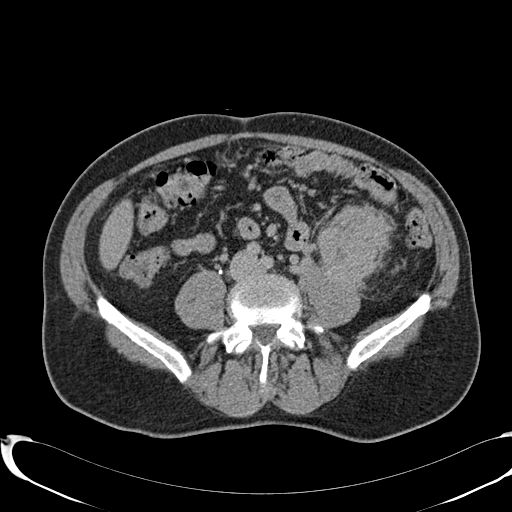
Axial slice of a delayed-phase CT, soft-tissue window, mean of 3 thin slices.
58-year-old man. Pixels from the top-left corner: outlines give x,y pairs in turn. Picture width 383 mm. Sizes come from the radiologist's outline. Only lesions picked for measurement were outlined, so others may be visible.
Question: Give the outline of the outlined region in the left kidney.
Answer: Outline (353,206,381,209,389,213,393,222,391,244,380,266,364,273,344,273,332,269,324,263,319,247,320,237,328,222,339,211), 61 mm in long axis.